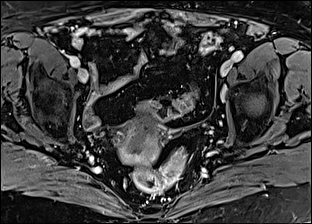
Picture 1: Post-contrast fat-suppressed T1-weighted MRI, axial slice.
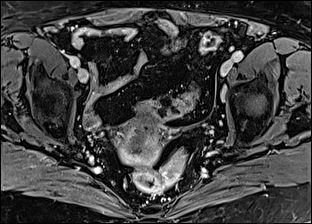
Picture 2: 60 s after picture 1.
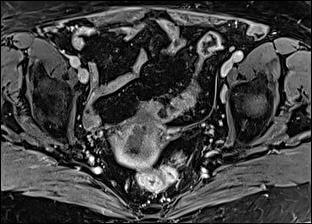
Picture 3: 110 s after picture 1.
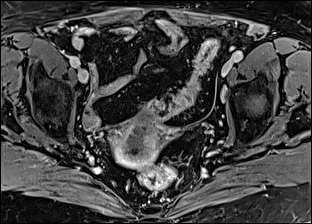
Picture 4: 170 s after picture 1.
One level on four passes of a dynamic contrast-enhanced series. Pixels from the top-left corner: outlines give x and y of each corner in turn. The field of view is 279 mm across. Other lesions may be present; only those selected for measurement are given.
- Uterine tumor: 3.6 × 2.5 cm; <outline>143 125 146 126 147 131 144 137 144 144 148 150 148 156 146 159 141 161 136 162 125 160 122 154 124 144 132 128 135 126</outline>
Pathology of the uterine tumor: endometrioid adenocarcinoma of the endometrium.